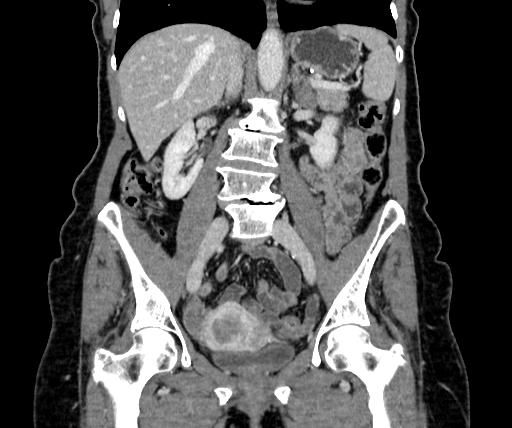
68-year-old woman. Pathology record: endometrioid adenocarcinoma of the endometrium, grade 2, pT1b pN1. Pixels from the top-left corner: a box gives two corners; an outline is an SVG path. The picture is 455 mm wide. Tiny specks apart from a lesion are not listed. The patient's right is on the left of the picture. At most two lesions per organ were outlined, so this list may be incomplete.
- Outer part of the whole right adrenal gland: 1.8 cm in long axis; outline M234 99L228 102L224 105H215L221 100Z
- Uterus with the tumor inside it: 6.7 × 4.4 cm, averaging 95 HU; outline M235 301L272 334L266 338L267 342L260 350H211L198 340L204 334L201 330L204 314L225 302Z
- Outer part of the left adrenal lesion: 0.9 × 0.6 cm; box x1=291 y1=72 x2=299 y2=79
- Retroperitoneal lymph node: 2.9 × 1.8 cm, about 45 HU; outline M303 79L308 81L310 86L312 87L314 94L316 97L315 98L316 107L315 109L304 107L295 102L294 93L295 91L293 90L294 87L300 83Z
Coronal reformat of a contrast-enhanced CT (venous phase), soft-tissue window (W 350, L 50).